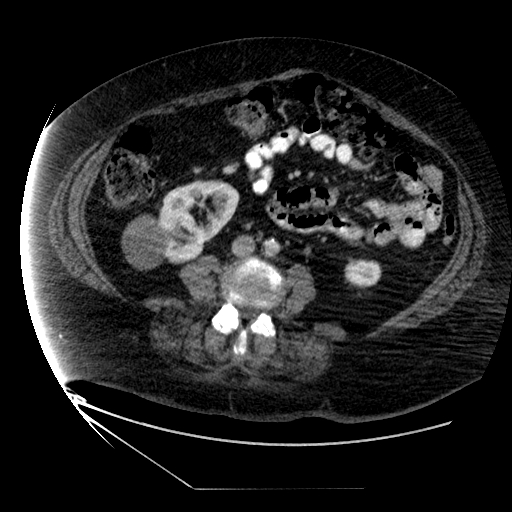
Picture 1: Axial slice of a contrast-enhanced CT, soft-tissue window.
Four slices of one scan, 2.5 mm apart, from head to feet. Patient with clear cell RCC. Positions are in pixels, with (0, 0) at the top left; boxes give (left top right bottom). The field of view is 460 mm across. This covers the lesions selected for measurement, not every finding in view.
- Right renal mass: 51 × 40 mm; box (122 214 166 270)
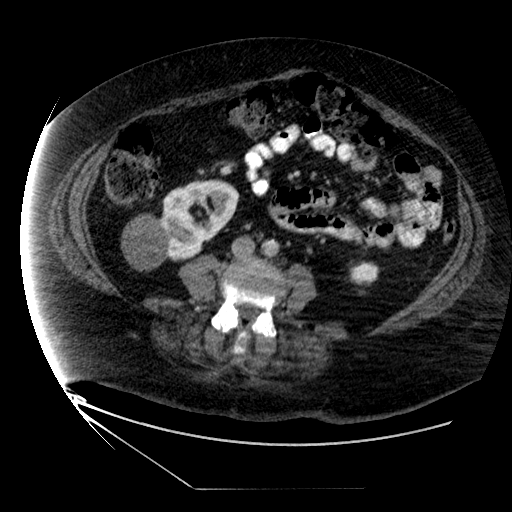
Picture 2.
- Right renal mass: 52 × 43 mm; box (121 214 168 270)
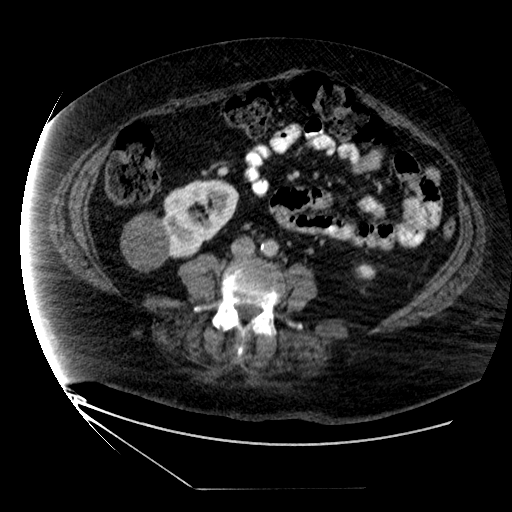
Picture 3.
- Right renal mass: 54 mm in long axis; box (121 212 170 271)
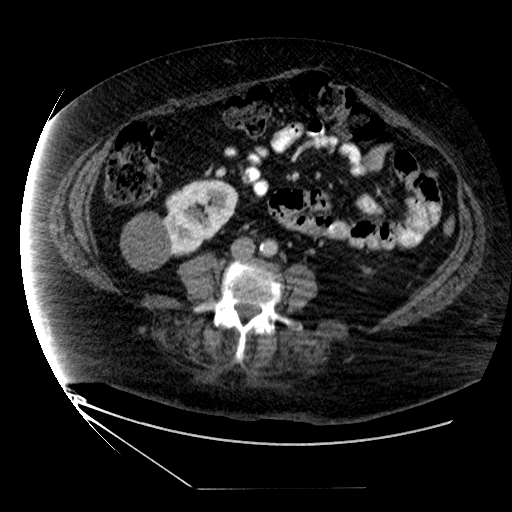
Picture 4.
- Right renal mass: 55 mm in long axis; box (120 211 170 271)